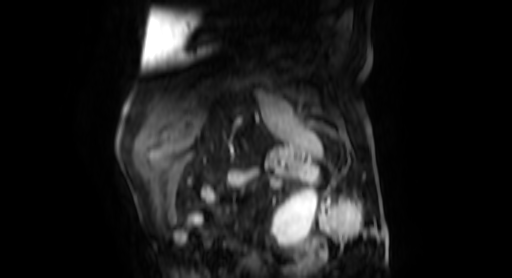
Post-contrast fat-suppressed T1-weighted MRI, sagittal reformat.
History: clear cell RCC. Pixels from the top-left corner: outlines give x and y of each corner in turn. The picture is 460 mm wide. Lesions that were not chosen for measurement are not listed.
The picture shows a mass in the posterior abdominal wall, 39 × 36 mm; <outline>341 195 345 195 350 202 360 209 358 229 353 234 338 234 336 230 324 229 321 226 321 217 337 205</outline>.